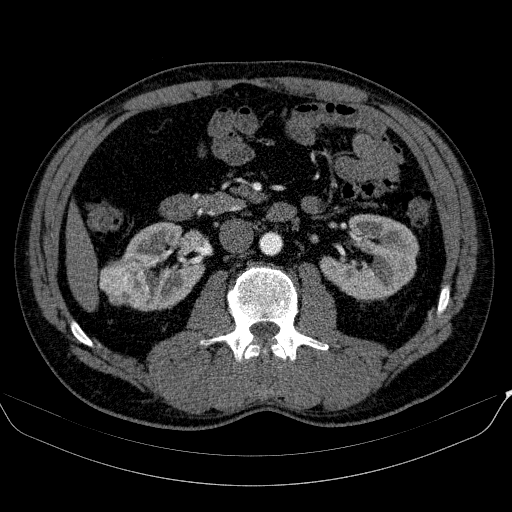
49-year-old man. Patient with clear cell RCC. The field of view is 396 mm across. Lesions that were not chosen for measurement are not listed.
- Mass in the right kidney: 37 mm in long axis
Axial slice of an arterial-phase CT, soft-tissue window.